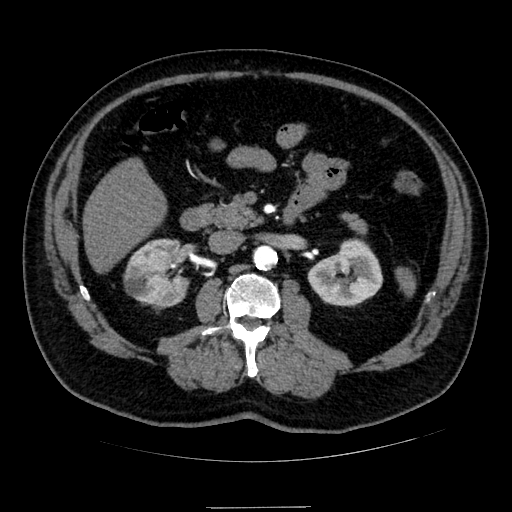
Picture 1: Contrast-enhanced CT (arterial phase), axial slice, soft-tissue window.
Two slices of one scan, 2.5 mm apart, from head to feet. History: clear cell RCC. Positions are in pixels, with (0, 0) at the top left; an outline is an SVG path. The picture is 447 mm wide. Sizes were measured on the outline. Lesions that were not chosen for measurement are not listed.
FINDINGS: A mass in the right kidney is seen (2.3 × 1.9 cm); outline M134 275H142L147 277L148 284L146 290L139 295L134 296L127 294L124 285L128 277Z.
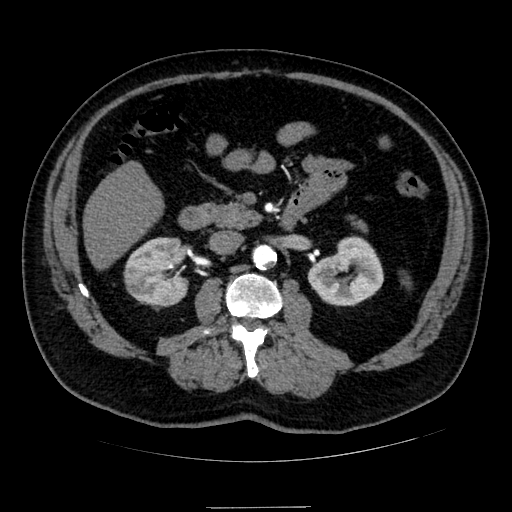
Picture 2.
FINDINGS: Edge of the mass in the right kidney: 1.6 × 1.1 cm; outline M139 280H144V286L141 292L133 293L130 292L129 284Z.